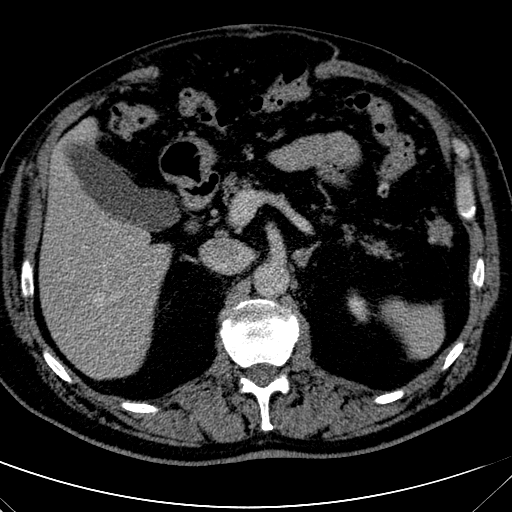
Axial slice of a venous-phase CT, soft-tissue window (W 300, L 70), mean of 3 thin slices.
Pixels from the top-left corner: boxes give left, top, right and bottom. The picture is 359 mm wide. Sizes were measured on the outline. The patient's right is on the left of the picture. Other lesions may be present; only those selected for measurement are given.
[{"finding": "lesion in the left adrenal gland", "details": "1.4 × 1.3 cm, averaging 50 HU", "box": "<box>291 248 310 265</box>"}]